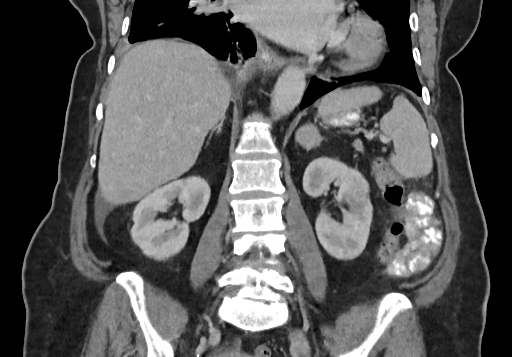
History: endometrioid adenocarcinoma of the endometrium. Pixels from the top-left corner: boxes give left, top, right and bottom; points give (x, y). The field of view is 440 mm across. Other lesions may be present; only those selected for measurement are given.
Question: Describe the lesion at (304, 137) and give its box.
Answer: Mass in the left adrenal gland, 25 × 23 mm; <box>295 122 322 148</box>.
Coronal reformat of a contrast-enhanced CT (venous phase), soft-tissue window.